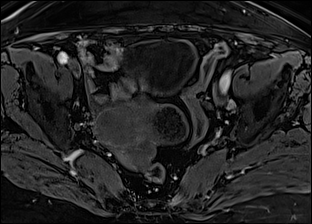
Picture 1: Post-contrast fat-suppressed T1-weighted MRI, axial slice.
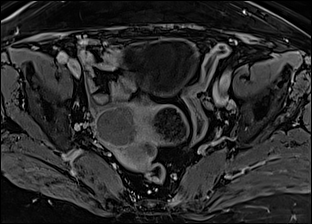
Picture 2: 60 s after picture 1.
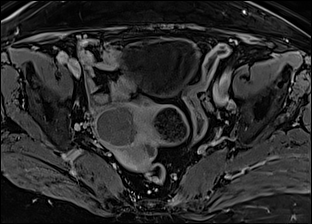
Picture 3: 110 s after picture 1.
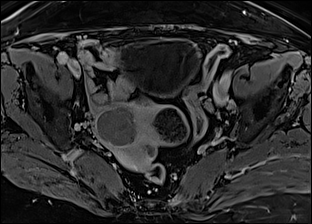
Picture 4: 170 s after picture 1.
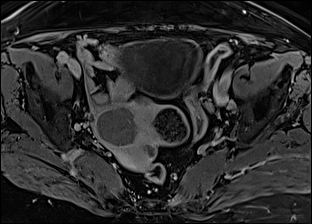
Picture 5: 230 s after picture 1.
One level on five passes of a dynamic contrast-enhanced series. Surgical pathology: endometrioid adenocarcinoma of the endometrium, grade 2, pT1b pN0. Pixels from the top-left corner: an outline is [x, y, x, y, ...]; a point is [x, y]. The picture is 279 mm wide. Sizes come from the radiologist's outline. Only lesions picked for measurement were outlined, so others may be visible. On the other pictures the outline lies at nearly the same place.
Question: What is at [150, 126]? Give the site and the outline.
Answer: Uterus with the tumor inside it, 87 mm in long axis; outline [142, 97, 157, 105, 170, 105, 179, 108, 188, 123, 189, 134, 187, 139, 176, 146, 157, 146, 152, 165, 143, 172, 134, 172, 122, 167, 113, 153, 99, 142, 93, 131, 96, 111, 111, 101, 127, 101].
Signal of the uterus with the tumor inside it, relative to picture 1: 1.4× on picture 2, 1.5× on picture 3, 1.5× on picture 4 and 1.5× on picture 5.